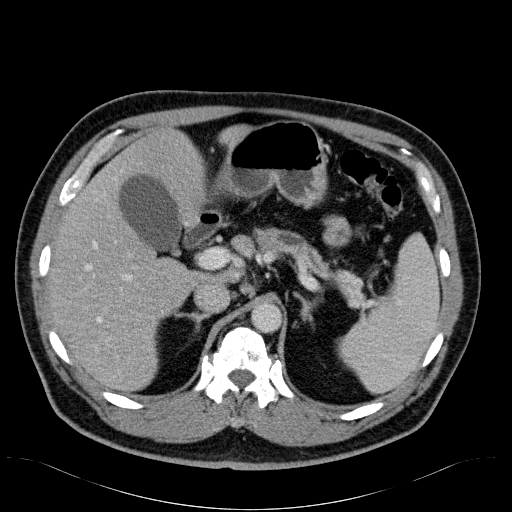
Axial slice of a contrast-enhanced CT, soft-tissue window (W 350, L 50).
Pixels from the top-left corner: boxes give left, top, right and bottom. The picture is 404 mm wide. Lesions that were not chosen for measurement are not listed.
The picture shows a lymph node, 13 mm in short axis; <box>233 235 253 258</box>. The picture shows a pancreatic body mass, 38 × 17 mm; <box>258 228 305 251</box>.
Tissue diagnosis of the pancreatic body mass: pancreatic ductal adenocarcinoma.